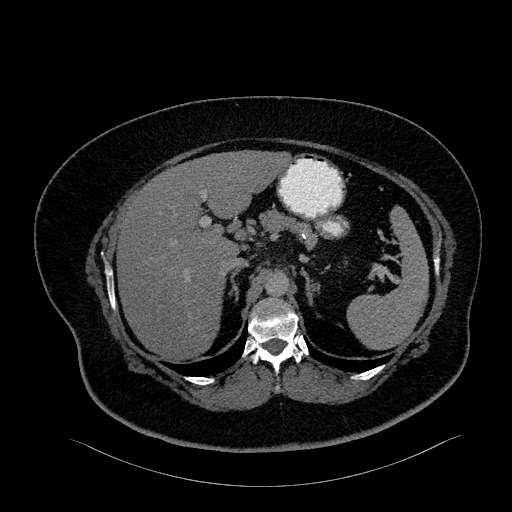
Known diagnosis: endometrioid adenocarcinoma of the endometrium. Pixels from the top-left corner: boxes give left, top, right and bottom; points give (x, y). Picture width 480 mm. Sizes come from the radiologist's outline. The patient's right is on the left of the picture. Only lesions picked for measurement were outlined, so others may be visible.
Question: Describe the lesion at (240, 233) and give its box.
Answer: Perihepatic lymph node, 12 mm in short axis; <box>235 229 246 240</box>.
Axial slice of a CT, soft-tissue window.